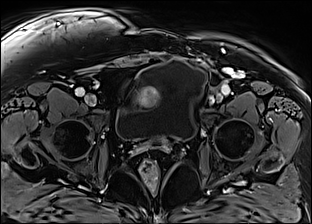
Post-contrast fat-suppressed T1-weighted MRI, axial slice.
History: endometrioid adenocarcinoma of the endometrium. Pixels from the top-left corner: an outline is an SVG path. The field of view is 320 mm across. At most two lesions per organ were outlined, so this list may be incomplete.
[{"finding": "edge of the uterus", "details": "2.9 × 2.3 cm", "outline": "M143 86H152L159 92L160 100L156 106L150 108L142 107L134 102L133 95L137 89Z"}]